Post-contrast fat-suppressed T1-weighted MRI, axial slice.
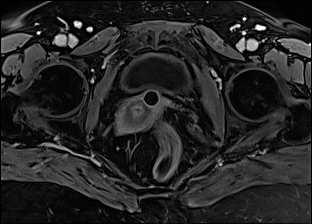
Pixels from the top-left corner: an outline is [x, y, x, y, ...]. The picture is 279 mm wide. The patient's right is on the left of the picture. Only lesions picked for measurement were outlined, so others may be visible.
The edge of the uterus is seen (5.3 cm in long axis); outline [139, 95, 145, 105, 153, 107, 158, 103, 165, 103, 164, 111, 160, 118, 148, 129, 137, 133, 119, 136, 115, 135, 114, 131, 115, 117, 119, 105, 123, 101].